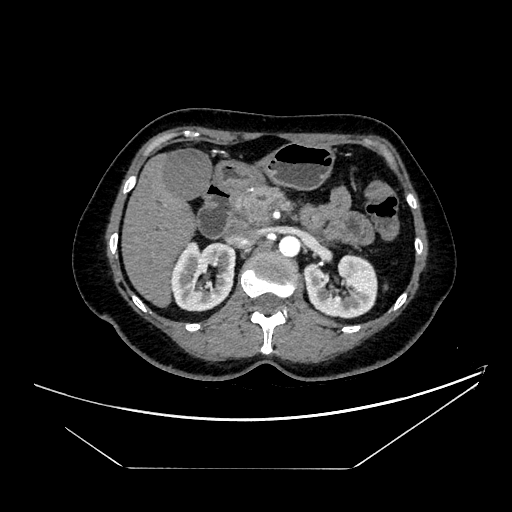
Picture 1: Contrast-enhanced CT (arterial phase), axial slice, soft-tissue window (W 350, L 50).
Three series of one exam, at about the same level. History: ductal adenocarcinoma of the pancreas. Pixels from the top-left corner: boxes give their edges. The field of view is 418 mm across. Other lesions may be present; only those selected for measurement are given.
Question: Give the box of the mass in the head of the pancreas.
Answer: Box (left=239, top=186, right=282, bottom=224), 3.7 × 2.9 cm, about 80 HU.
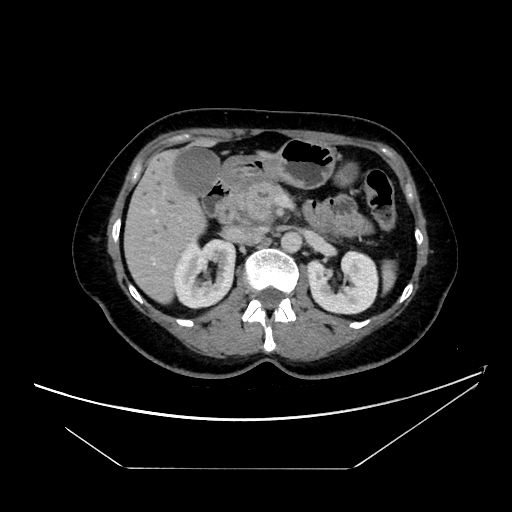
Picture 2: Axial slice of a venous-phase CT, soft-tissue window (W 360, L 60).
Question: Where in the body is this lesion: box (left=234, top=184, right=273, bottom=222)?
Answer: Mass in the head of the pancreas, 3.4 cm in long axis, about 95 HU.
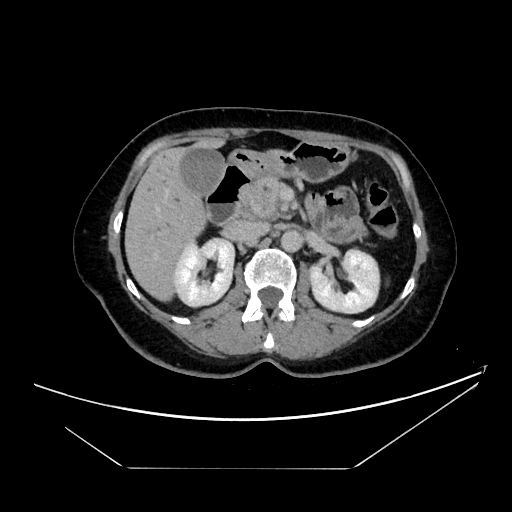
Picture 3: Venous-phase CT, axial slice, soft-tissue window (W 350, L 50).
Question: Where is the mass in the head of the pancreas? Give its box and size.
Answer: Box (left=246, top=180, right=276, bottom=216), 3.1 × 2.5 cm, averaging 85 HU.
The mass in the head of the pancreas measures 80 HU on picture 1 (arterial phase), 95 HU on picture 2 (venous phase) and 85 HU on picture 3 (venous phase).